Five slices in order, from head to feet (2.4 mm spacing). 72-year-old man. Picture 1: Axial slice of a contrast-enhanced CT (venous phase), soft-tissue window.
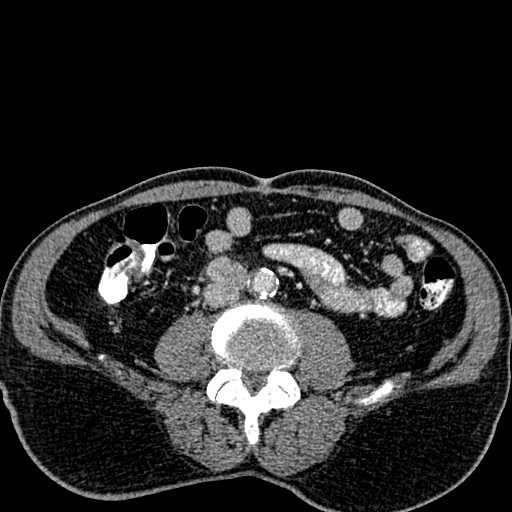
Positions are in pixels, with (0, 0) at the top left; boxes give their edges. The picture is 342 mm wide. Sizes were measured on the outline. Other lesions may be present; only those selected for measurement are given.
- Para-aortic lymph node: 29 × 18 mm; box (left=206, top=257, right=246, bottom=288)
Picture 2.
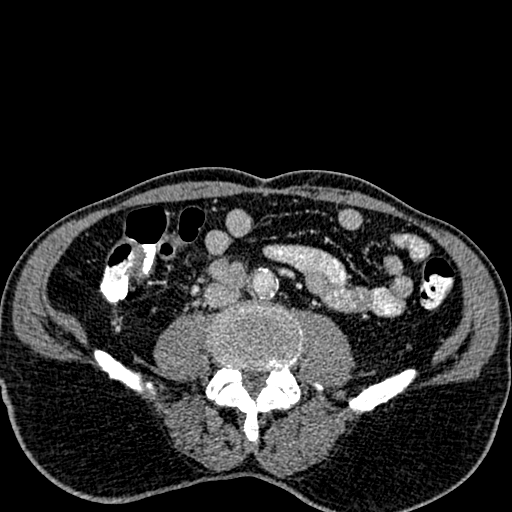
- Para-aortic lymph node: 18 mm in short axis; box (left=208, top=258, right=246, bottom=287)
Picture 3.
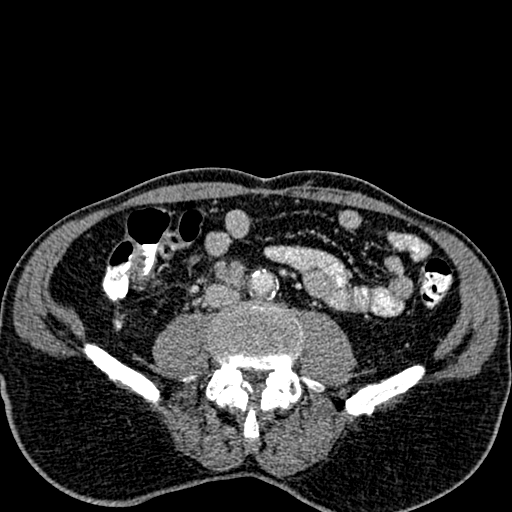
- Para-aortic lymph node: 21 × 16 mm; box (left=214, top=260, right=243, bottom=284)
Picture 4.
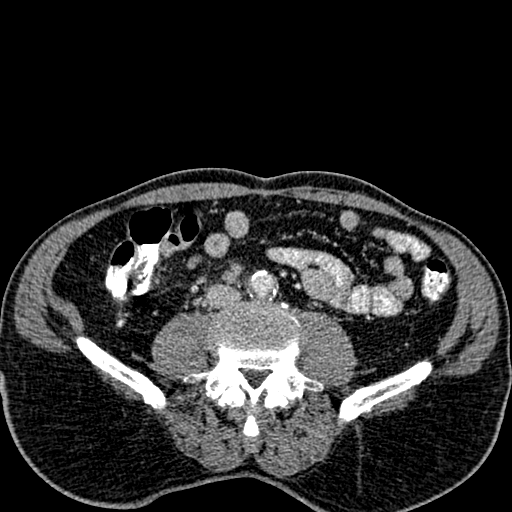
- Outer part of the para-aortic lymph node: 15 × 10 mm; box (left=222, top=264, right=241, bottom=283)
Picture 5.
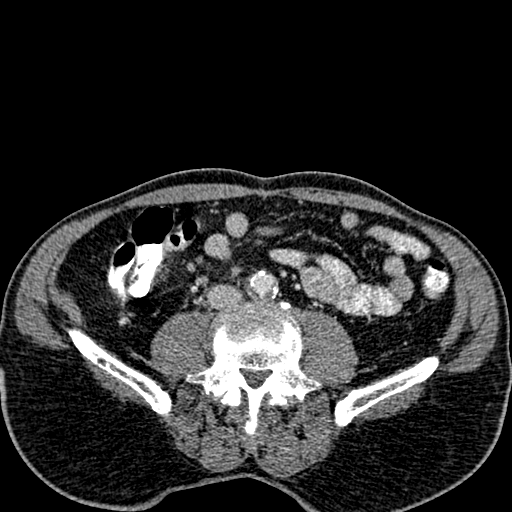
- Edge of the para-aortic lymph node: 6 mm in short axis; box (left=230, top=267, right=240, bottom=276)